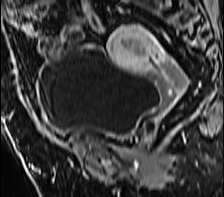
Post-contrast fat-suppressed T1-weighted MRI, sagittal reformat.
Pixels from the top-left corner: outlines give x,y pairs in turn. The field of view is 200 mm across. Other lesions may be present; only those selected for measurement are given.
The picture shows the tumor-bearing uterus, 5.5 × 4.4 cm; outline (122,22,127,25,137,22,143,25,165,58,153,65,152,70,146,75,134,75,123,71,108,52,108,38).